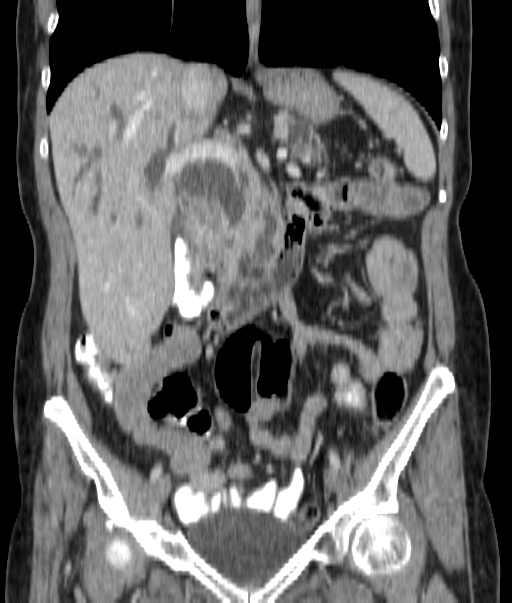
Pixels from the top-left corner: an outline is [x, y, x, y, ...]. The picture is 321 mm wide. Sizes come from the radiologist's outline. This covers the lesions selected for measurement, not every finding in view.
[{"finding": "tumor in the pancreas", "details": "2.7 × 1.6 cm, mean 30 HU", "outline": "[263, 230, 274, 231, 272, 237, 278, 246, 275, 250, 274, 261, 266, 267, 249, 266, 249, 255, 257, 251, 255, 246, 255, 235]"}]
The tumor in the pancreas proved to be ductal adenocarcinoma of the pancreas.
Coronal reformat of a CT, soft-tissue window (W 400, L 50).